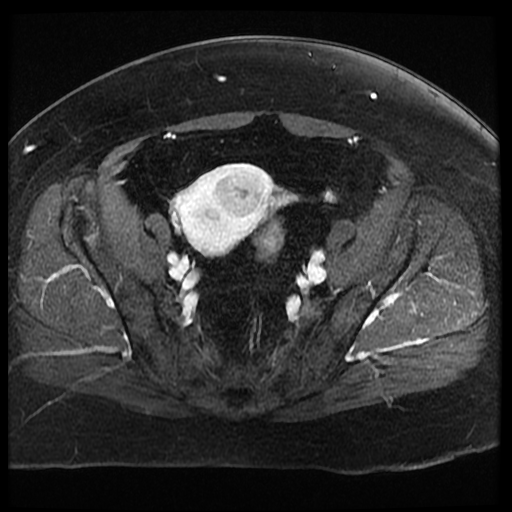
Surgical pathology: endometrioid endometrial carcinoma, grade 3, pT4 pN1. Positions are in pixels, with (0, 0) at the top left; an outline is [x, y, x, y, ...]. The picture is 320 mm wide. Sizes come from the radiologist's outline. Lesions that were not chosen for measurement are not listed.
- Uterine lesion: 1.2 × 0.8 cm; outline [205, 207, 216, 208, 220, 213, 219, 219, 213, 221, 206, 219, 203, 214, 203, 209]
- Tumor in the uterus: 3.5 × 3.3 cm; outline [240, 166, 248, 167, 262, 175, 265, 182, 265, 195, 259, 207, 253, 215, 243, 219, 234, 218, 221, 212, 212, 197, 212, 187, 216, 179, 227, 170]
Axial slice of a post-contrast fat-suppressed T1-weighted MRI.